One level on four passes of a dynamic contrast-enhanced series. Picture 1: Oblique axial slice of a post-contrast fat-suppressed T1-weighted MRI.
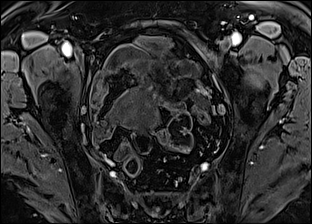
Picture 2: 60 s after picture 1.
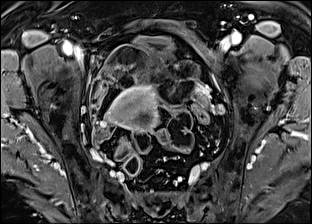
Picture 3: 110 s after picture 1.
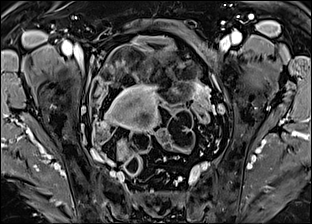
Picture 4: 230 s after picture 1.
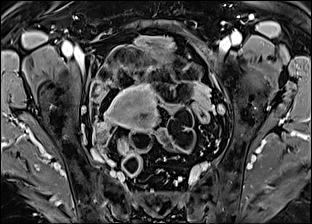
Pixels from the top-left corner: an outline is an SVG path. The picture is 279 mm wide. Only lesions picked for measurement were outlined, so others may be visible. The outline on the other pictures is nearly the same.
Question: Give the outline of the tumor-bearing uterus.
Answer: Outline M143 83L152 86L156 103L157 120L150 130L136 131L106 118L105 113L119 93L129 87Z, 5.0 × 4.2 cm.
Signal of the tumor-bearing uterus, relative to picture 1: 2.3× on picture 2, 2.4× on picture 3 and 2.3× on picture 4.
The tumor in the uterus proved to be endometrial carcinoma, endometrioid type.